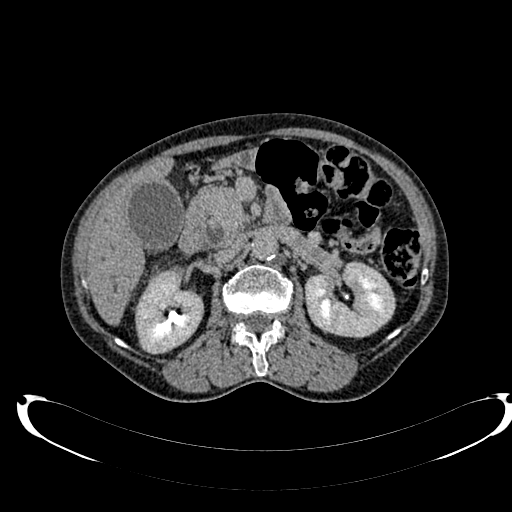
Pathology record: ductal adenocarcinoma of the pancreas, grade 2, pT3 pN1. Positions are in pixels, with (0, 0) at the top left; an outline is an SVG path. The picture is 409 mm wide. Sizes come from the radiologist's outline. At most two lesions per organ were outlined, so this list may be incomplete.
FINDINGS: A mass in the head of the pancreas is seen (33 × 20 mm); outline M229 188L235 191L244 217L243 224L239 225L235 224L224 218L218 212L215 204V197L219 190Z.
Contrast-enhanced CT, axial slice, soft-tissue window.